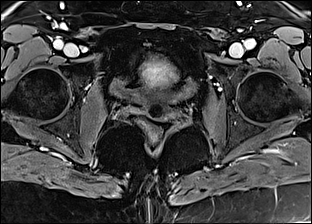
Post-contrast fat-suppressed T1-weighted MRI, axial slice.
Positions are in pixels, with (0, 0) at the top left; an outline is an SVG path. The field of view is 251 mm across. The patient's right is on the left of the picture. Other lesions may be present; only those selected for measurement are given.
Edge of the uterus: 3.3 cm in long axis; outline M154 56L162 57L169 61L178 72V79L172 86L158 91L150 90L144 86L139 68L144 59Z.